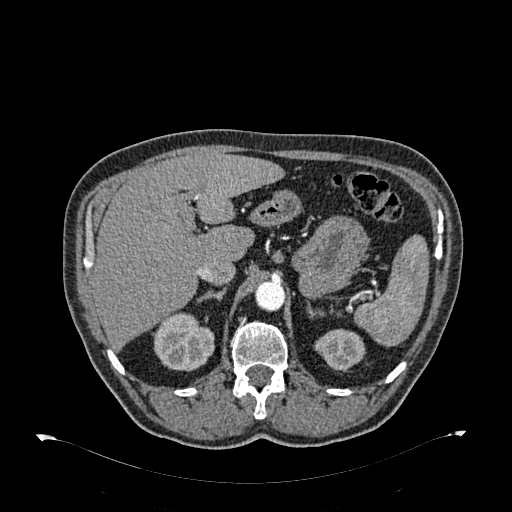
Picture 1: Axial slice of an arterial-phase CT, soft-tissue window.
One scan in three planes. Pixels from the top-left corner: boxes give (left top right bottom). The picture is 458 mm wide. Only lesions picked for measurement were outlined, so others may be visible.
Retroperitoneal lymph node: 1.1 × 1.1 cm; box (272 251 283 262).
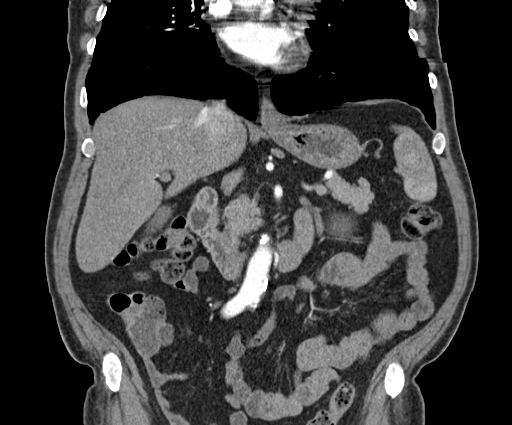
Picture 2: Contrast-enhanced CT (arterial phase), coronal reformat, soft-tissue window (W 400, L 40).
A retroperitoneal lymph node is seen (1.4 × 0.7 cm); box (271 148 283 158). The picture shows the outer part of the left renal mass, 2.5 × 1.8 cm; box (327 214 354 234).
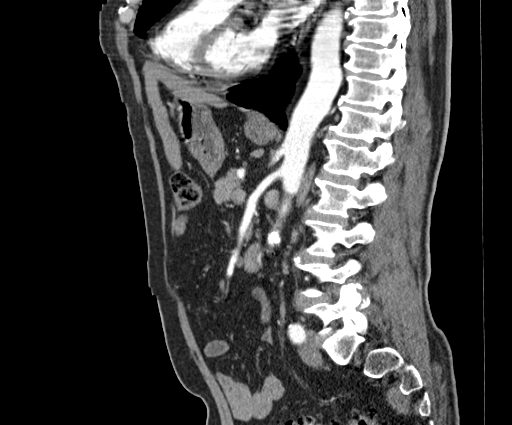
Picture 3: Contrast-enhanced CT (arterial phase), sagittal reformat, soft-tissue window (W 400, L 40).
A retroperitoneal lymph node is seen (0.8 cm in short axis); box (251 148 263 157).
In three dimensions the retroperitoneal lymph node is 1.2 × 1.1 cm across and 1.0 cm from top to bottom, with a volume near 0.6 mL.